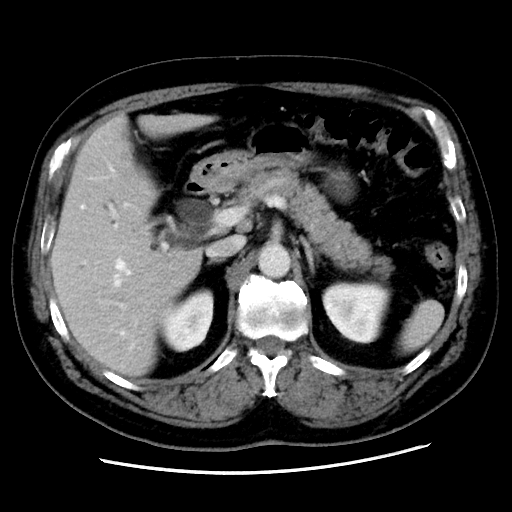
Picture 1: Axial slice of a contrast-enhanced CT, soft-tissue window (W 300, L 70).
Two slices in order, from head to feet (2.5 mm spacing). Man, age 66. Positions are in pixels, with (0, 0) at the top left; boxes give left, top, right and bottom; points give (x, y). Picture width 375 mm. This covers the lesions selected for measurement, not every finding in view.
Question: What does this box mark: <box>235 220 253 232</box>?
Answer: Perihepatic lymph node, 1.4 × 0.9 cm, about 90 HU.
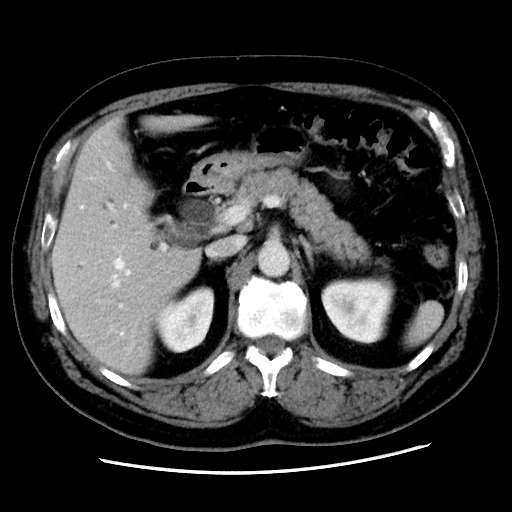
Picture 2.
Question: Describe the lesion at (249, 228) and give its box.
Answer: Perihepatic lymph node, 0.9 cm in short axis, averaging 90 HU; <box>236 220 254 232</box>.